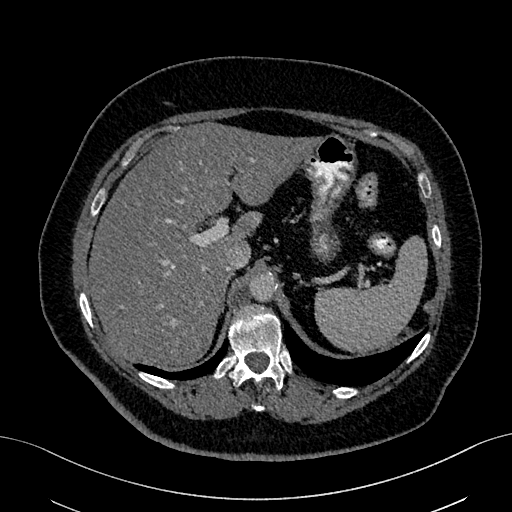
Picture 1: Contrast-enhanced CT (venous phase), axial slice, soft-tissue window (W 400, L 90).
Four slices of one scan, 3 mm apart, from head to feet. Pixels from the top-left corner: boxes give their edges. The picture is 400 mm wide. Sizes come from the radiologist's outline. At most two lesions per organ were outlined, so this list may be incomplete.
A lymph node is seen (19 × 15 mm, about 20 HU); box (left=232, top=287, right=250, bottom=307).
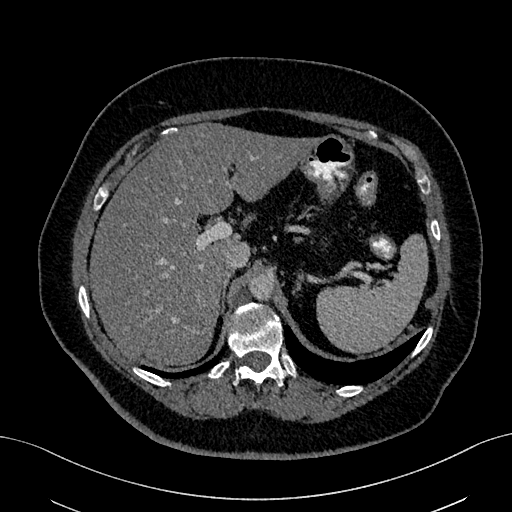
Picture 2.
The picture shows a lymph node, 17 × 13 mm, about 20 HU; box (left=232, top=288, right=251, bottom=305).
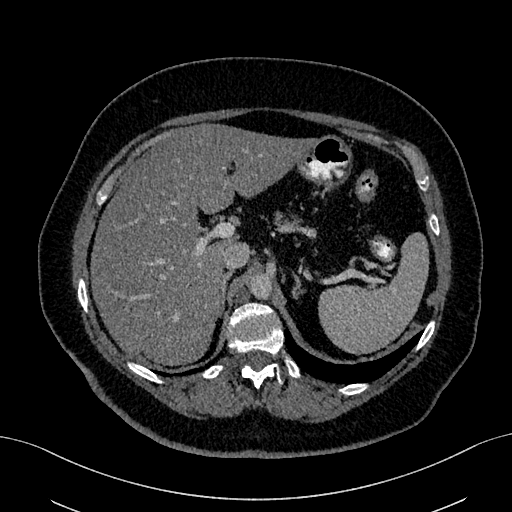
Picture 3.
The picture shows a lymph node, 15 × 12 mm, mean 30 HU; box (left=234, top=287, right=249, bottom=304).
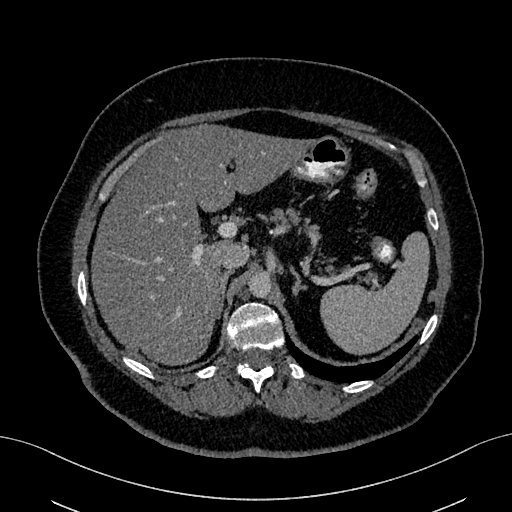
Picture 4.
Edge of the lymph node: 12 × 9 mm; box (left=238, top=286, right=249, bottom=300).